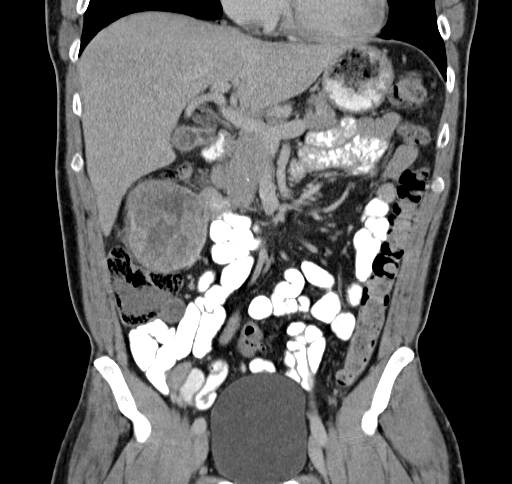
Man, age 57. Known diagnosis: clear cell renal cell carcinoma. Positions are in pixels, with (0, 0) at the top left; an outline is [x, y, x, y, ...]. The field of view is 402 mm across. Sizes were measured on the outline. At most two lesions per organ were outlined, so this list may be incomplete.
Selected for measurement:
- Mass in the right kidney: 76 × 66 mm; outline [152, 180, 173, 182, 194, 192, 202, 201, 208, 219, 206, 235, 203, 239, 199, 255, 184, 268, 169, 272, 154, 272, 142, 265, 131, 249, 129, 241, 131, 220, 126, 203, 129, 191, 138, 183]
Delayed-phase CT, coronal reformat, soft-tissue window.